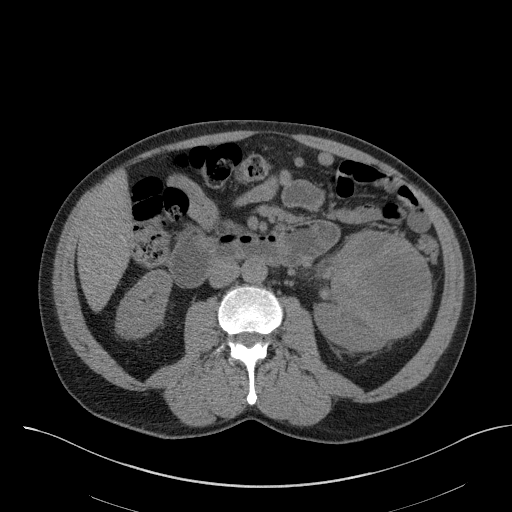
Picture 1: Axial slice of a CT without IV contrast, soft-tissue window (W 400, L 40).
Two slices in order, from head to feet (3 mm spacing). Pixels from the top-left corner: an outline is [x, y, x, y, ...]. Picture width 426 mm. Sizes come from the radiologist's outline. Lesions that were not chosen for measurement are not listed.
Tumor in the left kidney: 9.7 × 8.1 cm, about 25 HU; outline [352, 233, 393, 233, 406, 238, 420, 253, 428, 270, 431, 297, 424, 317, 406, 335, 390, 337, 378, 333, 346, 311, 335, 299, 331, 280, 344, 242].
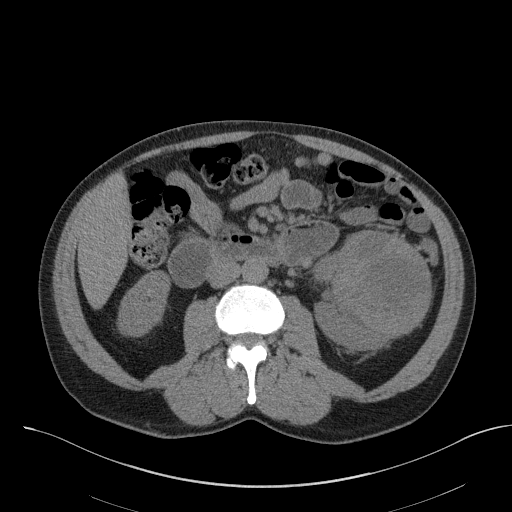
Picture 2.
A tumor in the left kidney is seen (9.5 cm in long axis, averaging 25 HU); outline [352, 233, 389, 233, 413, 245, 424, 258, 430, 279, 429, 306, 423, 319, 407, 332, 396, 336, 377, 332, 336, 300, 333, 280, 339, 255, 347, 237].
Tissue diagnosis of the tumor in the left kidney: clear cell renal cell carcinoma.